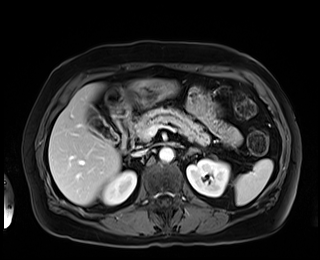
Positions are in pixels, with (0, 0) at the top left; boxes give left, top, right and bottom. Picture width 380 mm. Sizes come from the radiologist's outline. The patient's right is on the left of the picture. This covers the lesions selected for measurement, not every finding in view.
The picture shows a pancreatic mass, 20 mm in long axis; <box>137 116 150 130</box>.
Axial slice of a post-contrast fat-suppressed T1-weighted MRI.